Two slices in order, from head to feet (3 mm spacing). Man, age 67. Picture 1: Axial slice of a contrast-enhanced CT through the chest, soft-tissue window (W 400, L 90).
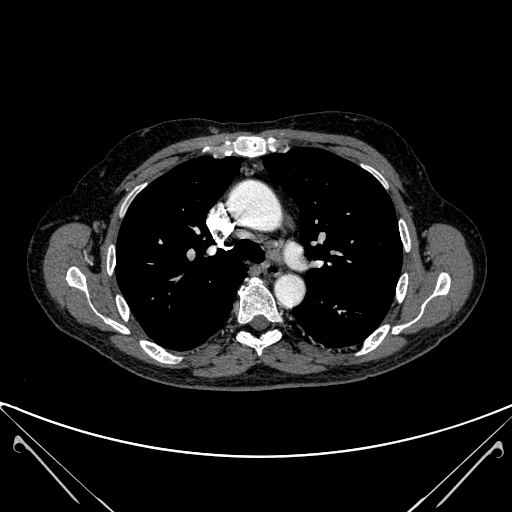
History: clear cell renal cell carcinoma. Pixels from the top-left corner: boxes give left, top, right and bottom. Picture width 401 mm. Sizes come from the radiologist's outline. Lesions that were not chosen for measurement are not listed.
A mediastinal lymph node is seen (10 mm in short axis, mean 85 HU); <box>266 249 282 262</box>.
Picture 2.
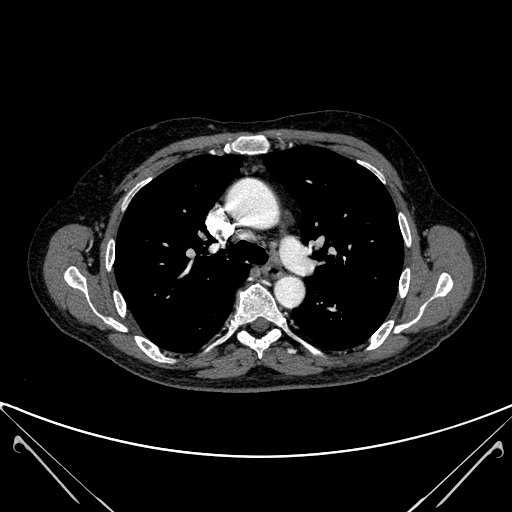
A mediastinal lymph node is seen (6 mm in short axis); <box>269 250 277 261</box>.